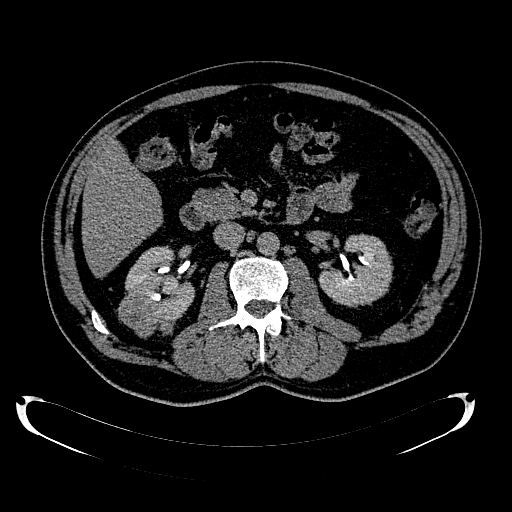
Contrast-enhanced CT (delayed phase), axial slice, soft-tissue window (W 300, L 70).
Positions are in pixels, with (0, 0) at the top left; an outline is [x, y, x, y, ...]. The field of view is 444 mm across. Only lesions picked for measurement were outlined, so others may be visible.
Selected for measurement: The picture shows a tumor in the right kidney, 51 × 32 mm, mean 60 HU; outline [130, 294, 135, 294, 166, 308, 172, 321, 170, 333, 163, 334, 157, 323, 148, 336, 139, 335, 119, 315, 119, 306, 122, 300].
Pathology of the tumor in the right kidney: clear cell renal cell carcinoma.